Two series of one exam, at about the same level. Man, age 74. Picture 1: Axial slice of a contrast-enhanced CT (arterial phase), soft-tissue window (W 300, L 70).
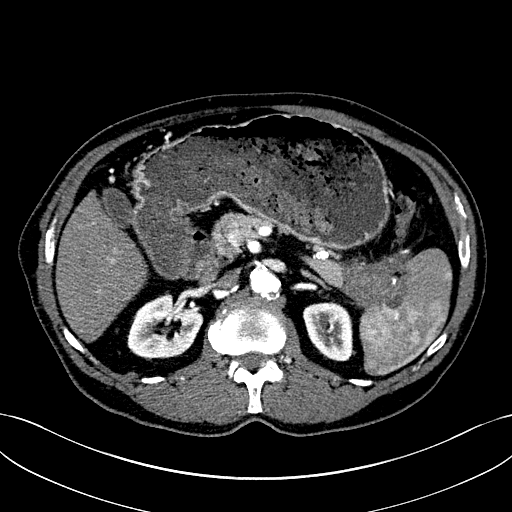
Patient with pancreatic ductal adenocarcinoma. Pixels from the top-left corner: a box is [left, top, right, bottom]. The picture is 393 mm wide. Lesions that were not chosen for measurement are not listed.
A pancreatic tail mass is seen (49 × 36 mm, mean 55 HU); box [343, 258, 403, 306].
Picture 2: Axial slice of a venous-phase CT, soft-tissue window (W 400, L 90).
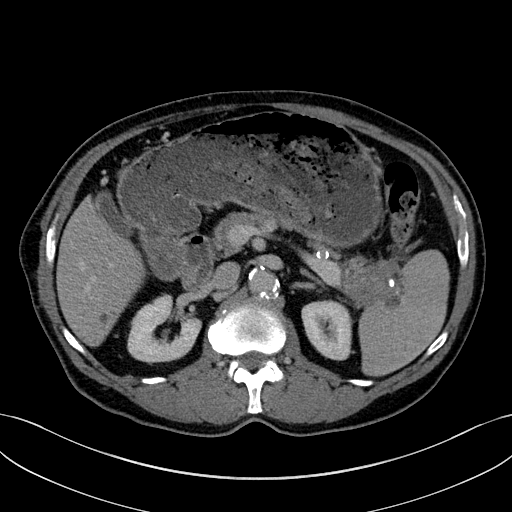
The picture shows a pancreatic tail mass, 54 × 42 mm, averaging 65 HU; box [340, 257, 401, 304].
Mean attenuation of the pancreatic tail mass: 55 HU on picture 1 (arterial phase) and 65 HU on picture 2 (venous phase).